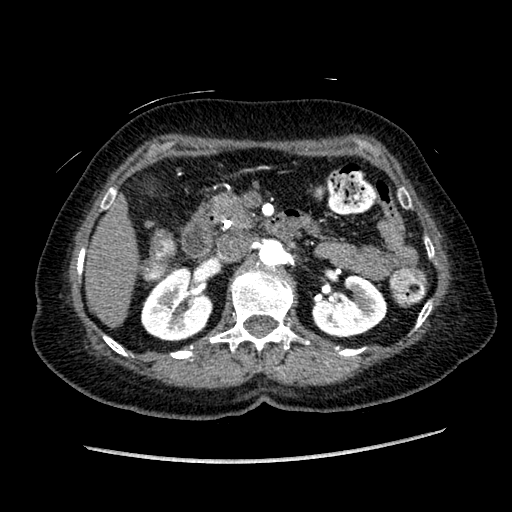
Picture 1: Contrast-enhanced CT, axial slice, soft-tissue window (W 350, L 50).
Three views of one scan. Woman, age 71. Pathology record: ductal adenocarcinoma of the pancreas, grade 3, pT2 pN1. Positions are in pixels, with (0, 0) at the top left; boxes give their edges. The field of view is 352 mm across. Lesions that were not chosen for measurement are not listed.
FINDINGS: The picture shows a pancreatic head mass, 3.2 cm in long axis; box (left=214, top=192, right=253, bottom=227).
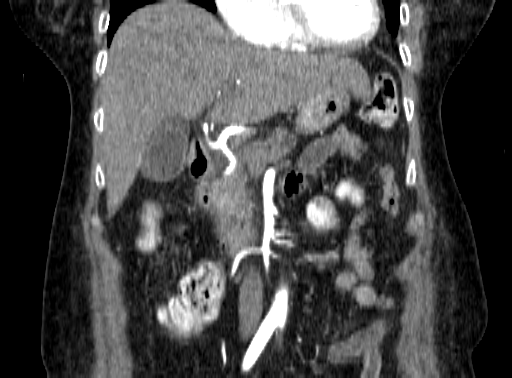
Picture 2: Contrast-enhanced CT, coronal reformat, soft-tissue window.
FINDINGS: A pancreatic head mass is seen (3.2 cm in long axis); box (left=214, top=174, right=250, bottom=217).
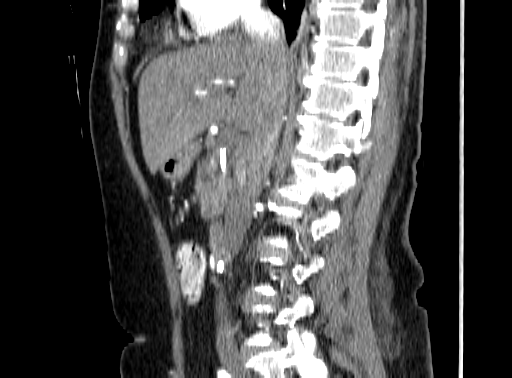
Picture 3: Contrast-enhanced CT, sagittal reformat, soft-tissue window (W 350, L 50).
FINDINGS: A pancreatic head mass is seen (3.3 × 2.5 cm); box (left=194, top=174, right=232, bottom=217).
In three dimensions the pancreatic head mass is 3.2 × 2.0 cm across and 3.0 cm from top to bottom, with a volume near 9.3 mL.